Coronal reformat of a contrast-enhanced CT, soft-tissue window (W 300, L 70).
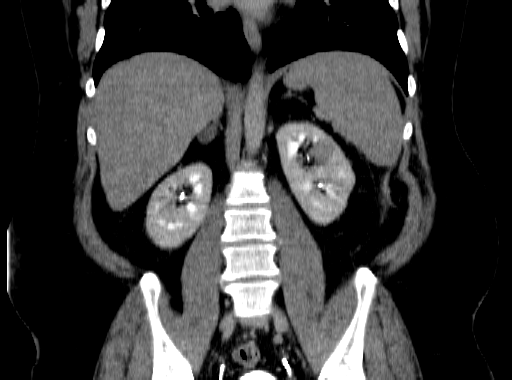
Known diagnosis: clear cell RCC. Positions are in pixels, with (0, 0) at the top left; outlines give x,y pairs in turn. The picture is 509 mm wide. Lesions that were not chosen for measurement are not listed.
Right adrenal lesion: 2.2 × 1.6 cm; outline (202,127,215,127,217,132,212,140,205,144,200,143,197,137,199,130). A left renal mass is seen (2.6 × 2.4 cm); outline (316,139,328,139,333,146,333,155,327,162,320,162,314,159,310,153,313,142).